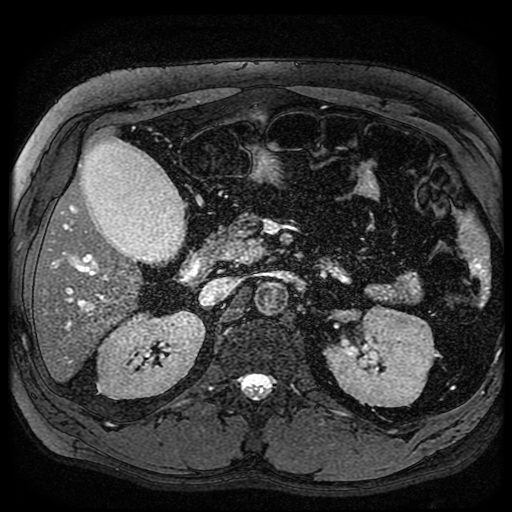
Axial slice of a fat-suppressed balanced steady-state MRI.
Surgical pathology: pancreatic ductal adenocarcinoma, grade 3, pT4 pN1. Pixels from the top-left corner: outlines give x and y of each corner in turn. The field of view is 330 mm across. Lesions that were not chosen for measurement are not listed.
The picture shows a pancreatic head mass, 28 mm in long axis; <outline>234 238 259 240 265 247 265 256 255 262 243 262 225 259 224 250 226 243</outline>.